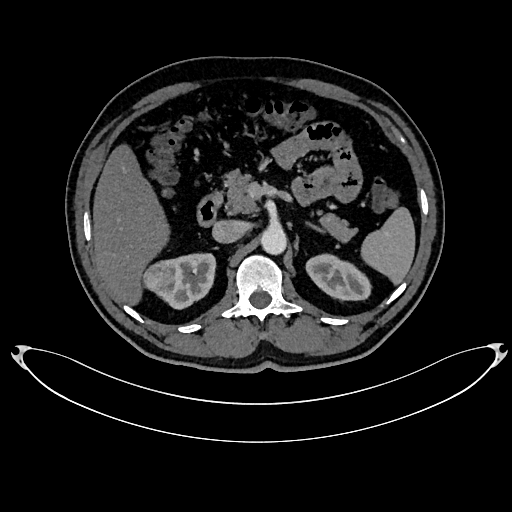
Picture 1: Axial slice of a contrast-enhanced CT (arterial phase), soft-tissue window (W 400, L 90).
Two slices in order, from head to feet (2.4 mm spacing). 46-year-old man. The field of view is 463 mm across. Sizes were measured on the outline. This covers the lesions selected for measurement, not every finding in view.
Measured lesion:
- Right renal mass: 26 mm in long axis, about 105 HU
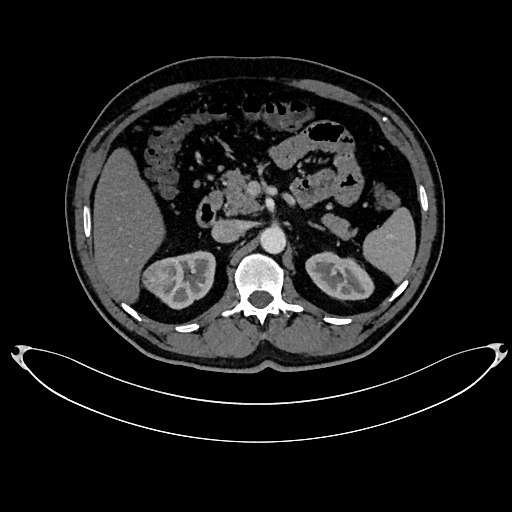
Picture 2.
- Right renal mass: 28 × 25 mm, averaging 105 HU
Tissue diagnosis of the right renal mass: clear cell RCC.